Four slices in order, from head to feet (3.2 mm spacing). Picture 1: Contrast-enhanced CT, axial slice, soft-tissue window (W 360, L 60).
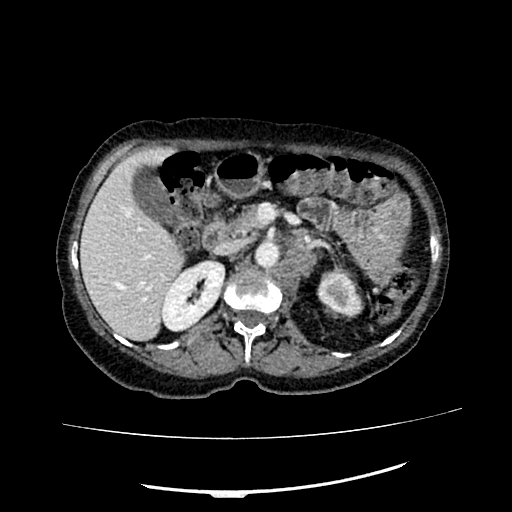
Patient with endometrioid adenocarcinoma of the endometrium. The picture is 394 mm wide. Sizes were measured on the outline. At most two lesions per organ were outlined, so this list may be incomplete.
Selected for measurement: The outer part of the retroperitoneal mass is seen (41 × 31 mm).
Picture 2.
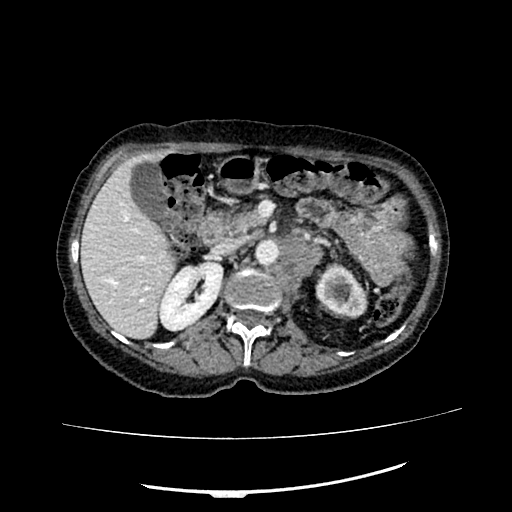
The outer part of the retroperitoneal mass is seen (46 mm in long axis).
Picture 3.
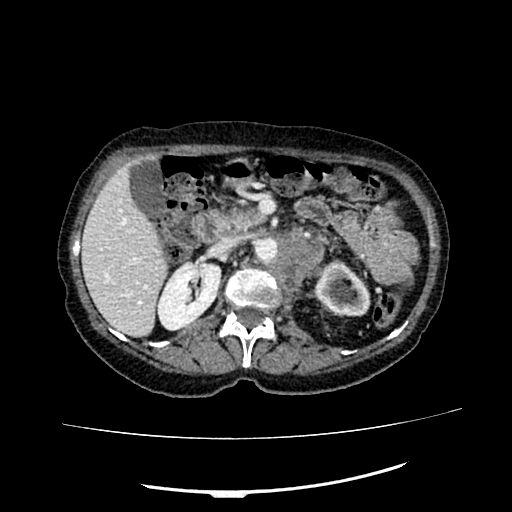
The edge of the retroperitoneal mass is seen (47 × 37 mm).
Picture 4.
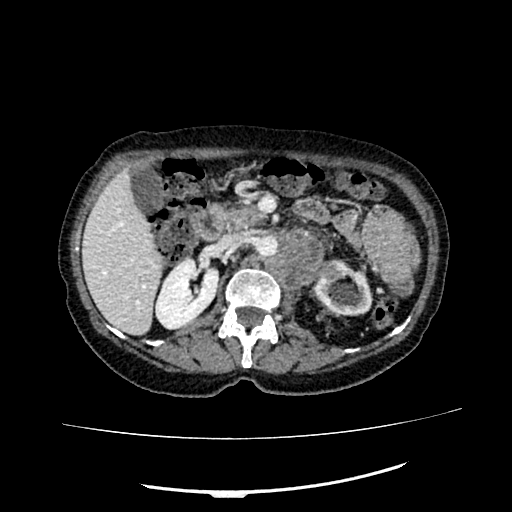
A retroperitoneal mass is seen (48 mm in long axis, averaging 60 HU).